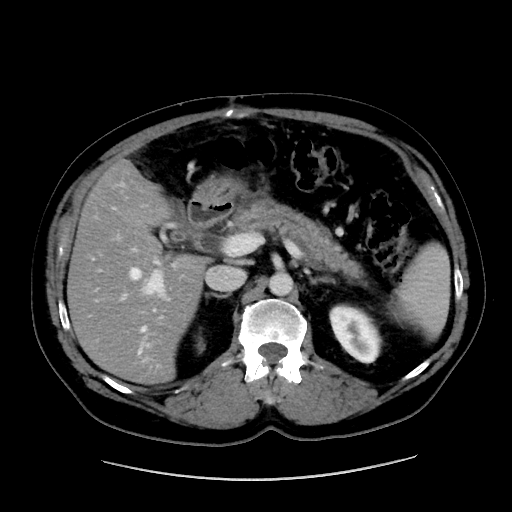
TECHNIQUE: Axial slice of a venous-phase CT, soft-tissue window (W 300, L 70).
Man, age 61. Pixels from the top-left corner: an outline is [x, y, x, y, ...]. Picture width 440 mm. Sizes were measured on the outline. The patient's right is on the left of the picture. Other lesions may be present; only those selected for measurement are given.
FINDINGS: A peripancreatic lymph node is seen (2.6 × 0.6 cm, averaging 90 HU); outline [226, 258, 249, 258, 253, 260, 253, 263, 228, 264, 223, 261].